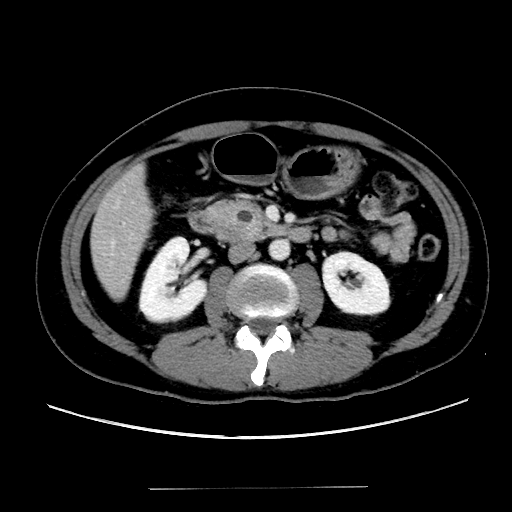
Picture 1: Contrast-enhanced CT, axial slice, soft-tissue window.
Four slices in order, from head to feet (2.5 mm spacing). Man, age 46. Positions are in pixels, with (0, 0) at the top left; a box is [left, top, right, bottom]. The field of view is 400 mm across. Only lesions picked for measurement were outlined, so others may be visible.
The picture shows a mass in the pancreas, 2.0 × 1.5 cm; box [224, 222, 249, 240].
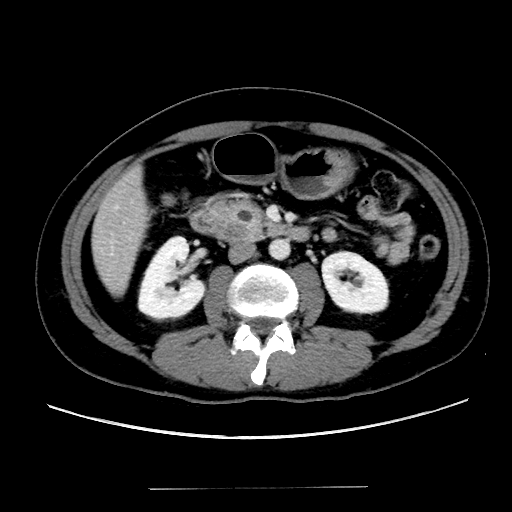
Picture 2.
A mass in the pancreas is seen (2.1 cm in long axis); box [223, 221, 249, 238].
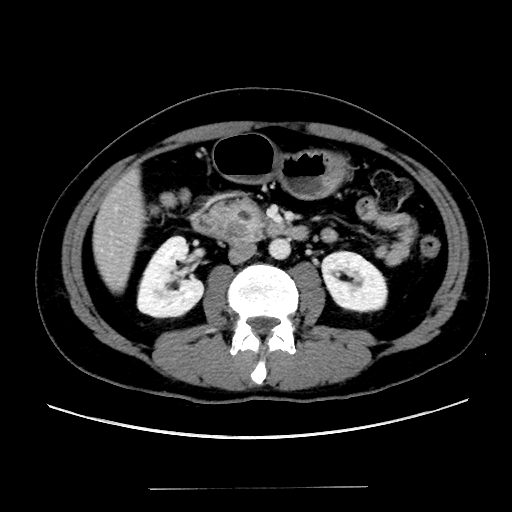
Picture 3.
Mass in the pancreas: 2.1 × 1.2 cm; box [224, 221, 250, 237].
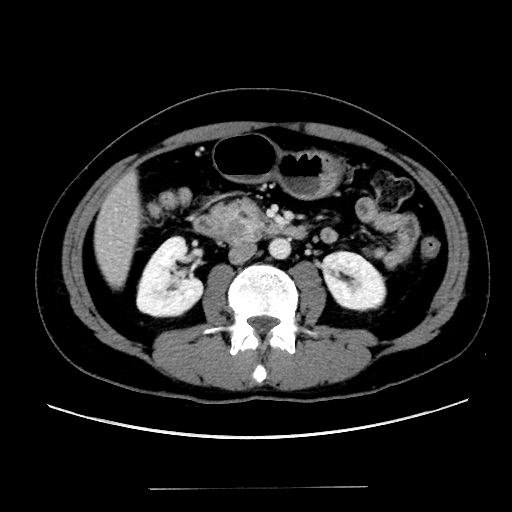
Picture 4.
Mass in the pancreas: 1.9 × 1.6 cm; box [224, 218, 247, 238].